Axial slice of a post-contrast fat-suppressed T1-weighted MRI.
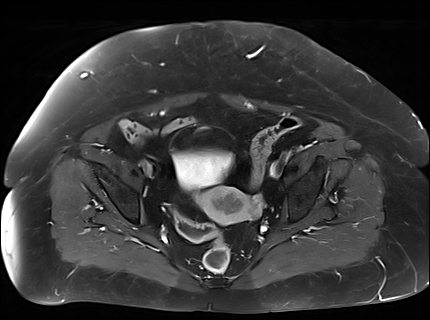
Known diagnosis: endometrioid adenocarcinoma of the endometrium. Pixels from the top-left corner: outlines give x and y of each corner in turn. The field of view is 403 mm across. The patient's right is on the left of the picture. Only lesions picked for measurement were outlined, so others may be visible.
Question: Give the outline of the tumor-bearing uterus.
Answer: <outline>217 186 239 189 254 205 253 216 228 225 220 224 203 212 198 202 199 196</outline>, 5.5 cm in long axis.